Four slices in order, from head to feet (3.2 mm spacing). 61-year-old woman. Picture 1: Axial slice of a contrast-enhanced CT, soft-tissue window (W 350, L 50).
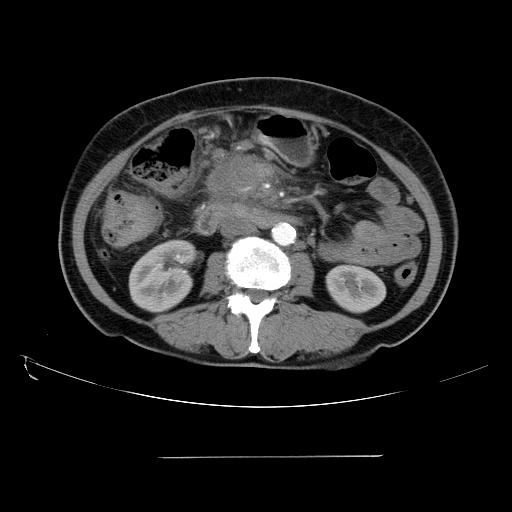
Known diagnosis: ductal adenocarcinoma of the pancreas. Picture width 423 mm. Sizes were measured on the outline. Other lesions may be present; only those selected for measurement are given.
Measured lesion:
- Mass in the head of the pancreas: 5.8 × 4.1 cm
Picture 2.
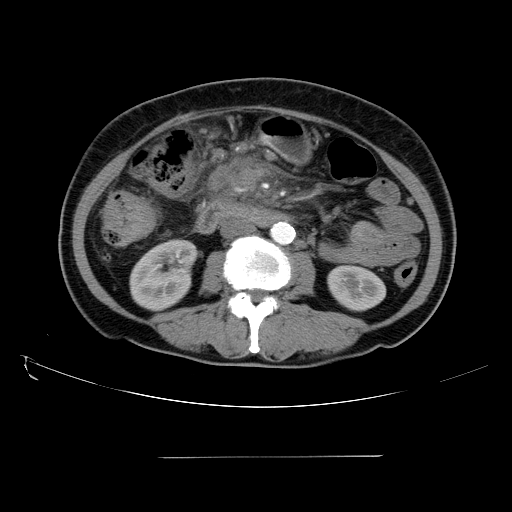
- Edge of the mass in the head of the pancreas: 5.0 cm in long axis
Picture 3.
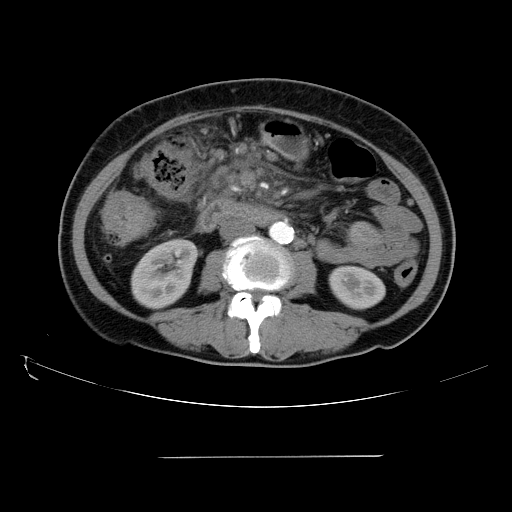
- Outer part of the mass in the head of the pancreas: 1.6 cm in long axis
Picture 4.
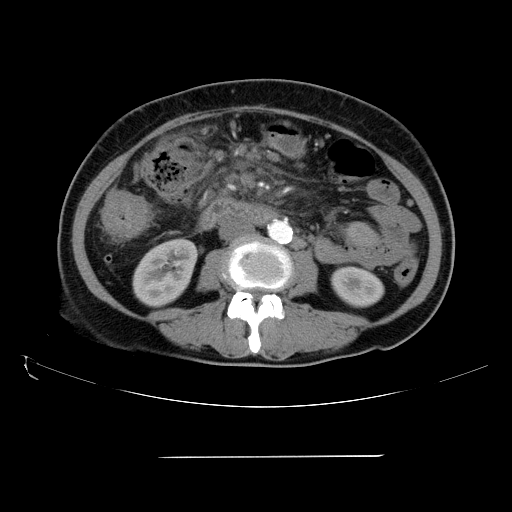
- Edge of the mass in the head of the pancreas: 1.2 × 1.2 cm